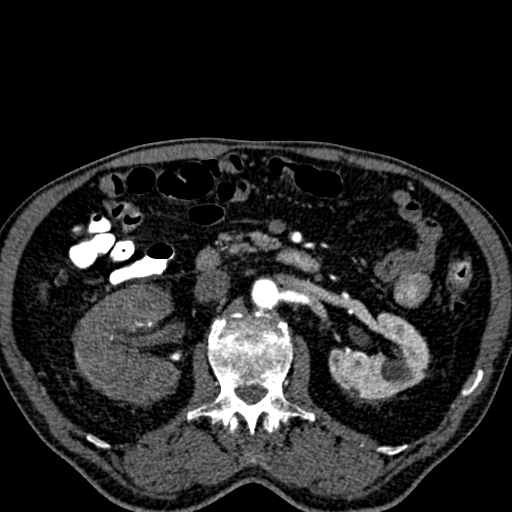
Picture 1: Axial slice of an arterial-phase CT, soft-tissue window.
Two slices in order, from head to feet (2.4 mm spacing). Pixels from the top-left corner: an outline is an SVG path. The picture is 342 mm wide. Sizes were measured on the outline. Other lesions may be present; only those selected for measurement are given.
The outlined region in the right kidney is seen (82 mm in long axis); outline M138 284H152L167 293L171 303L169 312L162 318L137 329L127 338V348L134 354L169 362L176 369V386L160 400L150 404H134L107 395L83 375L73 352V334L84 312L96 301L114 291Z.
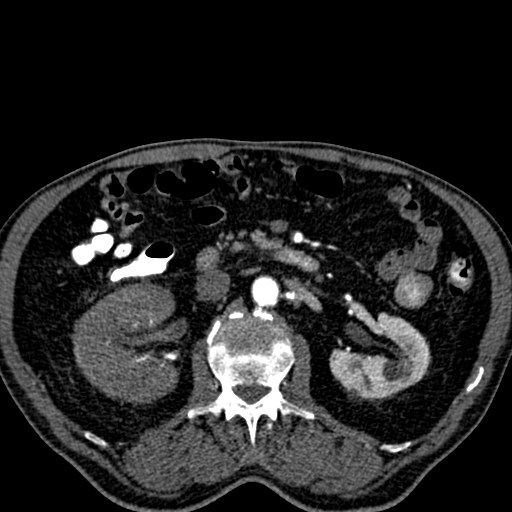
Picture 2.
The outlined region in the right kidney is seen (81 × 70 mm); outline M140 283L158 285L168 290L173 299L170 313L161 322L138 333L133 347L140 354L163 361L175 369L176 379L174 386L150 402L127 401L100 389L82 372L75 360L72 346L73 330L84 311L114 291Z.
The tumor in the right kidney proved to be clear cell renal cell carcinoma.